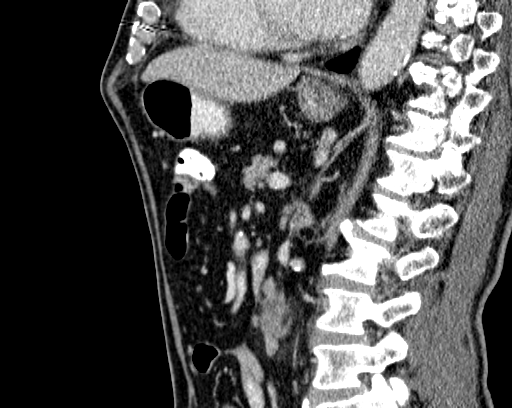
Venous-phase CT, sagittal reformat, soft-tissue window (W 360, L 60).
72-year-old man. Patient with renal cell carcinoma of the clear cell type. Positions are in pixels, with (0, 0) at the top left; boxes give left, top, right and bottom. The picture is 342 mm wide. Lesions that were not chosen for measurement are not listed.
- Para-aortic lymph node: 14 mm in short axis, mean 75 HU; <box>260 313 279 333</box>